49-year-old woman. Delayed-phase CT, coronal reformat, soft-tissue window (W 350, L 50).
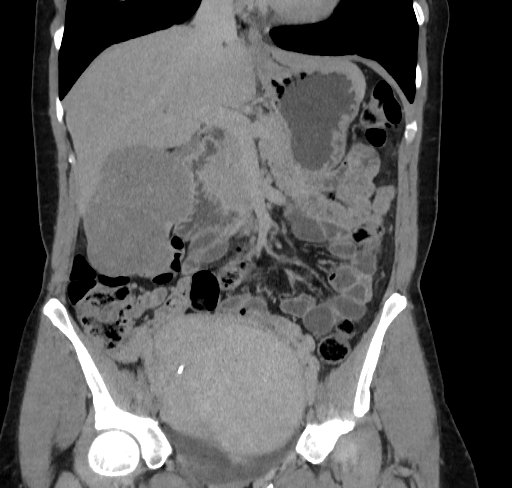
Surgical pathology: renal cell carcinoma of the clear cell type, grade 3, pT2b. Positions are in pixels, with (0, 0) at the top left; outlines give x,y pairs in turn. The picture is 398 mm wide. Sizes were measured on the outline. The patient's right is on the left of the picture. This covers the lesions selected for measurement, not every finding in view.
- Mass in the right kidney: 110 × 75 mm, mean 40 HU; outline (147,142,159,145,178,158,193,180,184,215,169,230,170,251,154,269,114,277,102,274,89,260,83,216,93,195,98,168,107,153,123,144)